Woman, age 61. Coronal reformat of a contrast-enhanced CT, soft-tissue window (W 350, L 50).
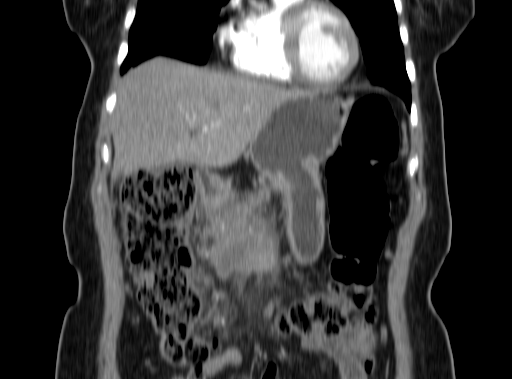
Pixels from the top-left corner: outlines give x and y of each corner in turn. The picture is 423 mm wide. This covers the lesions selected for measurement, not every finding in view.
- Mass in the head of the pancreas: 72 mm in long axis, about 50 HU; <outline>227 201 263 201 264 204 251 205 261 206 257 209 264 219 265 229 275 237 272 250 275 255 271 270 251 274 245 280 236 280 236 276 216 273 217 269 211 266 210 251 217 238 212 233 217 220 214 215 224 211</outline>
Pathology of the mass in the head of the pancreas: ductal adenocarcinoma of the pancreas.